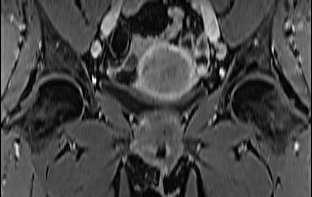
Post-contrast fat-suppressed T1-weighted MRI, coronal reformat.
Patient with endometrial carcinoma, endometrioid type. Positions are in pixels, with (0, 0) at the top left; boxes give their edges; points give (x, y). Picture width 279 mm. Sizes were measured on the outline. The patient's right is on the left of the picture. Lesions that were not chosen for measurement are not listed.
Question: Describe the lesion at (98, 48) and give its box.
Answer: Right pelvic lymph node, 16 × 11 mm; box (left=91, top=40, right=102, bottom=57).
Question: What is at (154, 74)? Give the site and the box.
Answer: Uterus with the tumor inside it, 57 × 52 mm; box (left=136, top=43, right=197, bottom=102).
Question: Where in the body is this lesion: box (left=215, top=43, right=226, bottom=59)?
Answer: Left pelvic lymph node, 11 mm in short axis.